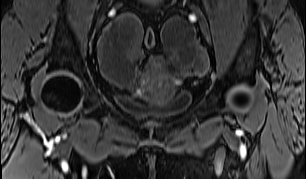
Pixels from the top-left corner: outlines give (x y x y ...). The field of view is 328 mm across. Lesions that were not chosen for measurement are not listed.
FINDINGS:
1. Right ovarian mass: 84 mm in long axis; outline (123 11 135 13 142 29 142 55 137 58 133 74 135 79 130 88 119 88 104 78 99 68 96 50 104 26).
2. Outer part of the uterine tumor: 26 × 23 mm; outline (157 75 162 75 164 78 164 81 167 83 168 91 167 94 167 96 163 96 161 98 155 98 152 96 149 92 148 87 151 84 150 80 152 79 154 76).
3. The picture shows a mass in the left ovary, 74 × 55 mm; outline (169 17 183 17 193 25 195 42 201 45 208 57 209 66 202 77 197 77 192 70 177 70 164 61 151 62 152 56 165 58 170 55 161 42 160 33).
Post-contrast fat-suppressed T1-weighted MRI, coronal reformat.